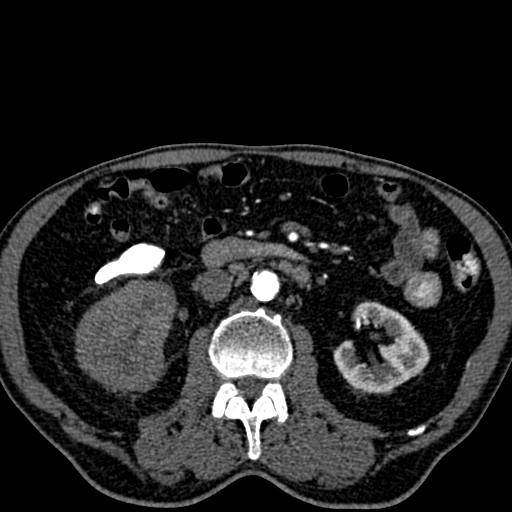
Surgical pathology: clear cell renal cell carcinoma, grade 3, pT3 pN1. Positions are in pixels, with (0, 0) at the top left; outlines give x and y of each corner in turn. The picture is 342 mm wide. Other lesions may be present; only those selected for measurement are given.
- Outlined region in the right kidney: 8.1 × 6.6 cm, mean 55 HU; <outline>155 280 167 283 176 294 176 303 163 340 165 366 159 382 147 391 125 391 99 382 83 366 78 349 79 329 87 313 97 301 128 283</outline>
Axial slice of a contrast-enhanced CT (arterial phase), soft-tissue window (W 450, L 110).